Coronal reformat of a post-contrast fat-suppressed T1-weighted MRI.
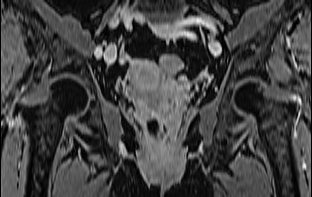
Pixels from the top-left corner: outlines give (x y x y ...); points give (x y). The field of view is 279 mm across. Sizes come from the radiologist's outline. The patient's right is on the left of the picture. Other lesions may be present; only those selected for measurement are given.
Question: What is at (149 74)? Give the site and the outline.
Answer: Uterus (wall and tumor together), 62 × 39 mm; outline (134 58 150 60 161 71 166 72 166 75 172 77 172 86 165 93 177 97 175 111 170 111 168 115 151 115 152 112 134 102 131 97 131 88 128 86 128 83 122 81 129 66 127 61).
The tumor in the uterus proved to be endometrioid adenocarcinoma of the endometrium.